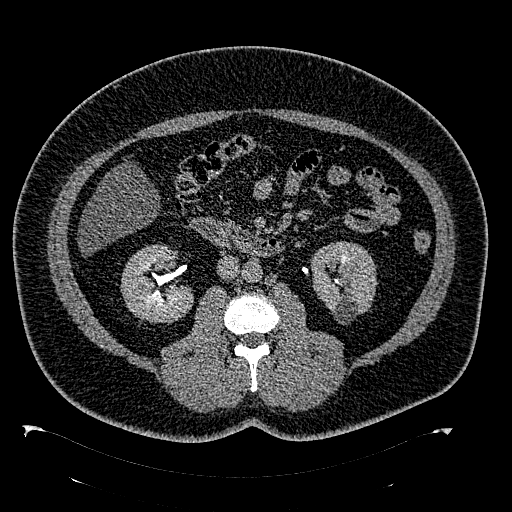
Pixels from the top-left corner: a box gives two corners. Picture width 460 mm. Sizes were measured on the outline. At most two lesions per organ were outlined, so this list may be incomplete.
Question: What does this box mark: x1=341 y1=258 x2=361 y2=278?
Answer: Outer part of the left renal mass, 2.0 cm in long axis.
Contrast-enhanced CT (delayed phase), axial slice, soft-tissue window.